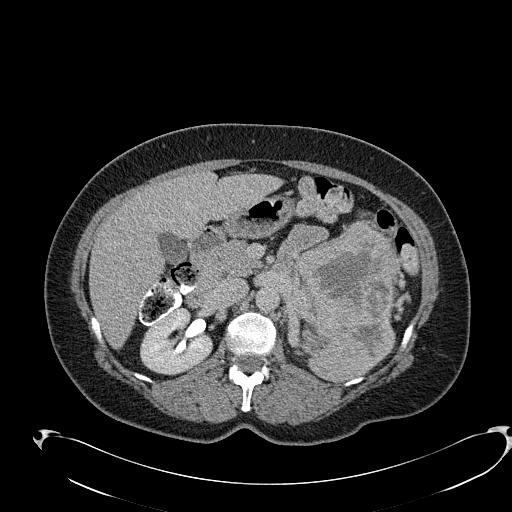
Picture 1: Axial slice of a CT, soft-tissue window.
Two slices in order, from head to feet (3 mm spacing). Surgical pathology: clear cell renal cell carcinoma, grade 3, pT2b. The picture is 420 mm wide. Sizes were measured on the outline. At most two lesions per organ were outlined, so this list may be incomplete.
The picture shows a mass in the left kidney, 12.5 × 8.1 cm.
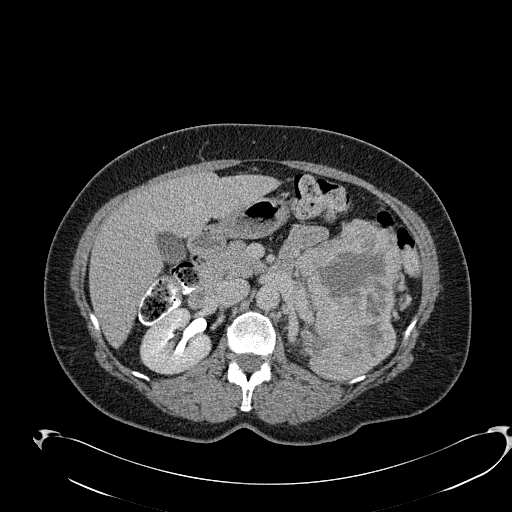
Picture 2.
A mass in the left kidney is seen (12.9 × 8.0 cm).